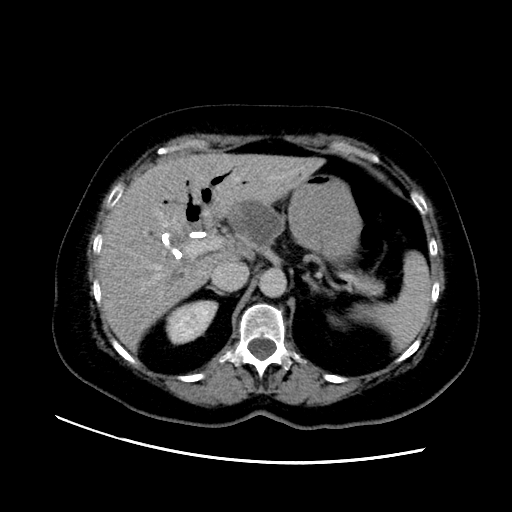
Picture 1: Axial slice of a contrast-enhanced CT, soft-tissue window (W 300, L 70).
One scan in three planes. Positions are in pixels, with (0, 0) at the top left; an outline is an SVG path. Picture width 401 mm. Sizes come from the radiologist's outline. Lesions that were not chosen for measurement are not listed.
A peripancreatic lymph node is seen (34 mm in short axis); outline M250 197L266 202L281 217L282 230L264 248L252 245L233 230L227 219L228 206L234 201Z.
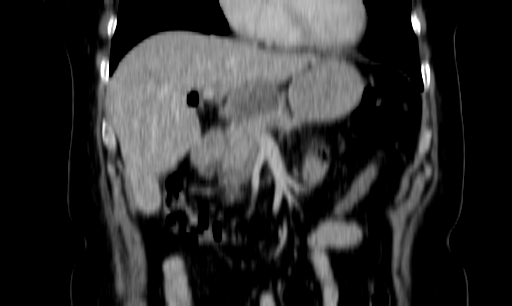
Picture 2: Contrast-enhanced CT, coronal reformat, soft-tissue window (W 300, L 70).
Edge of the lesion in the pancreas: 20 mm in long axis; outline M240 126L247 131L252 138L250 144H236L231 133V127Z. The picture shows a peripancreatic lymph node, 48 × 35 mm; outline M248 77H268L275 81L282 100V109L244 125H234L228 121L224 112L226 99Z.
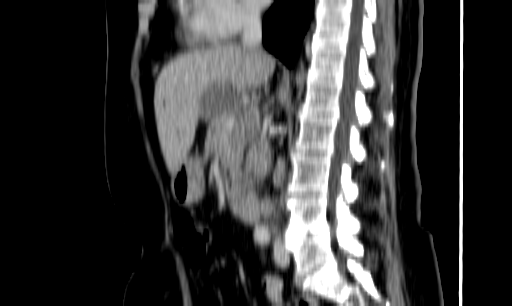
Picture 3: Sagittal reformat of a contrast-enhanced CT, soft-tissue window.
Peripancreatic lymph node: 39 × 35 mm; outline M214 77H228L243 92L245 97L235 113L222 121H205L200 113L199 89Z. The picture shows a lesion in the pancreas, 20 × 18 mm; outline M228 126H236L239 127L244 138V141L236 148H227L225 146L221 144L219 140L223 131Z. A para-aortic lymph node is seen (20 mm in short axis); outline M253 138H265L269 149L270 167L264 178L256 182L254 181L253 173L250 170L246 158Z.
In three dimensions the peripancreatic lymph node is 50 × 34 × 42 mm (long axis, short axis, height), with a volume near 32 mL.